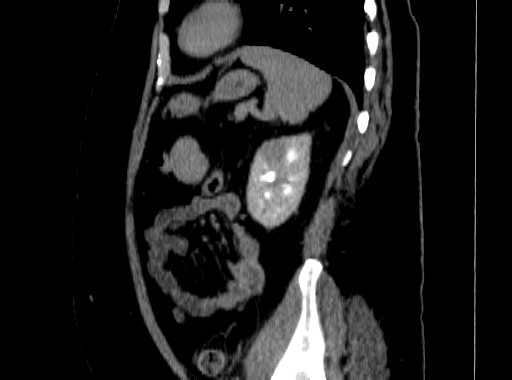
TECHNIQUE: Sagittal reformat of a contrast-enhanced CT, soft-tissue window (W 300, L 70).
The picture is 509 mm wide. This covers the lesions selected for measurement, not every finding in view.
FINDINGS: The picture shows a tumor in the left kidney, 3.0 × 2.4 cm, mean 65 HU.
IMPRESSION: Pathology of the tumor in the left kidney: clear cell renal cell carcinoma.